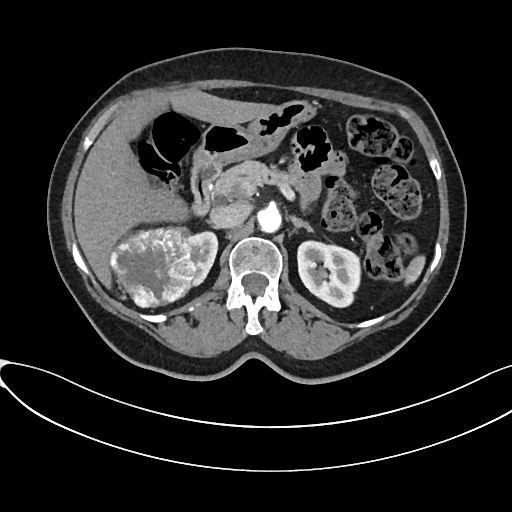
Picture 1: Axial slice of an arterial-phase CT, soft-tissue window (W 400, L 40).
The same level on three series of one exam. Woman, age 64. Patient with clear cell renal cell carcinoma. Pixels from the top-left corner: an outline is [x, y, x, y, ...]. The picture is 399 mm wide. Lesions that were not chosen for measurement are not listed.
[{"finding": "tumor in the right kidney", "details": "6.8 × 6.2 cm, mean 85 HU", "outline": "[166, 228, 178, 232, 190, 247, 191, 282, 181, 297, 155, 304, 144, 302, 132, 296, 116, 277, 111, 264, 112, 248, 117, 240, 127, 234]"}]
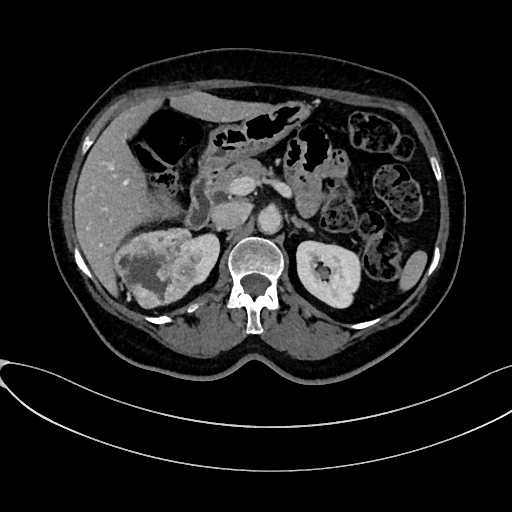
Picture 2: Axial slice of a venous-phase CT, soft-tissue window (W 450, L 110).
[{"finding": "tumor in the right kidney", "details": "6.6 × 6.1 cm, mean 110 HU", "outline": "[163, 231, 177, 233, 189, 242, 191, 259, 196, 266, 196, 276, 187, 292, 179, 298, 146, 308, 140, 305, 116, 272, 114, 265, 115, 255, 129, 240, 143, 233]"}]
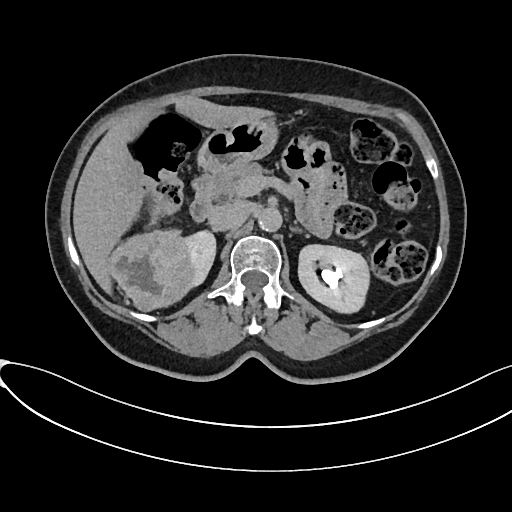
Picture 3: Contrast-enhanced CT (delayed phase), axial slice, soft-tissue window (W 400, L 50).
[{"finding": "tumor in the right kidney", "details": "6.8 × 6.5 cm, mean 75 HU", "outline": "[168, 231, 182, 236, 190, 243, 194, 266, 190, 288, 170, 303, 147, 310, 139, 309, 110, 270, 109, 260, 112, 251, 128, 239, 148, 233]"}]
Mean attenuation of the tumor in the right kidney: 85 HU on picture 1 (arterial phase), 110 HU on picture 2 (venous phase) and 75 HU on picture 3 (delayed phase).